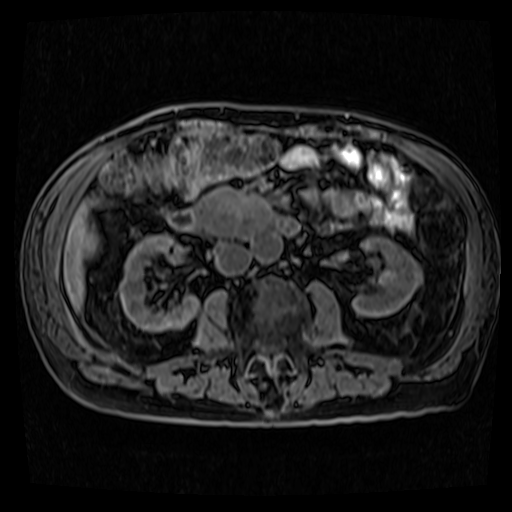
Picture 1: Fat-suppressed T1-weighted MRI, axial slice.
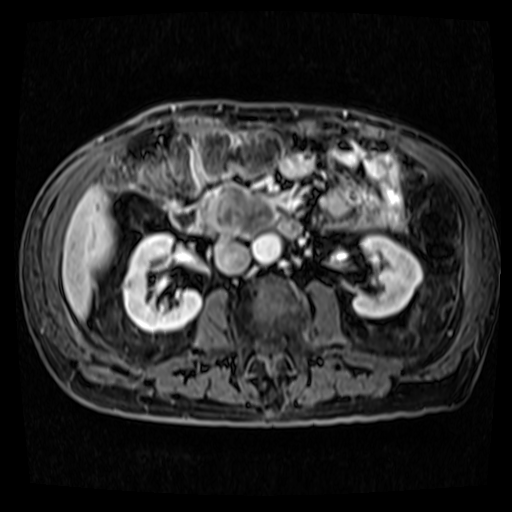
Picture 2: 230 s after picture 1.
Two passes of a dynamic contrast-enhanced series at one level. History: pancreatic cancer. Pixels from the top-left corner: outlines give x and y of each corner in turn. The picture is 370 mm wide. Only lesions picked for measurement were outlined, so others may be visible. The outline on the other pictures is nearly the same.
The picture shows a mass in the pancreas, 51 × 37 mm; <outline>231 182 266 196 275 208 276 216 266 231 246 237 217 230 209 223 206 212 214 189 222 183</outline>.
Signal of the mass in the pancreas, relative to picture 1: 1.4× on picture 2.